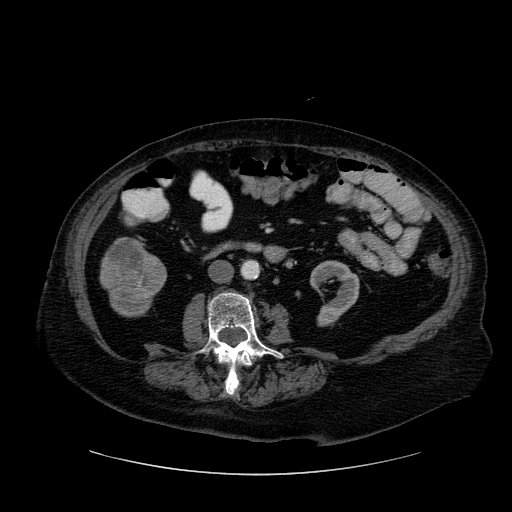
Picture 1: Axial slice of a contrast-enhanced CT, soft-tissue window (W 450, L 110).
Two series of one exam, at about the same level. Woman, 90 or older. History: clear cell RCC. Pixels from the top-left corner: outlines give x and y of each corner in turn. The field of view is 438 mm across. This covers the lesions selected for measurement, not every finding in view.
Tumor in the right kidney: 58 mm in long axis, about 75 HU; <outline>127 237 138 241 162 262 166 271 166 279 161 288 139 302 132 303 116 297 100 281 103 257 118 238</outline>.
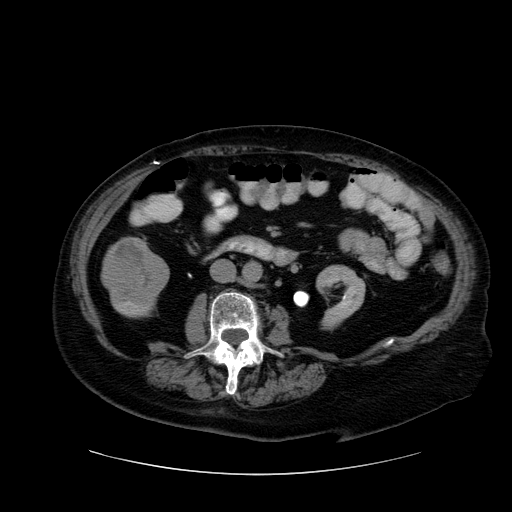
Picture 2: Delayed-phase CT, axial slice, soft-tissue window (W 400, L 90).
The picture shows a tumor in the right kidney, 63 × 57 mm, averaging 75 HU; <outline>124 237 133 237 144 242 150 250 163 258 167 268 167 279 152 304 144 307 114 299 101 280 101 270 107 250 116 241</outline>.
The tumor in the right kidney measures 75 HU on picture 1 and 75 HU on picture 2 (delayed phase).